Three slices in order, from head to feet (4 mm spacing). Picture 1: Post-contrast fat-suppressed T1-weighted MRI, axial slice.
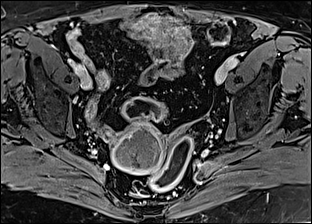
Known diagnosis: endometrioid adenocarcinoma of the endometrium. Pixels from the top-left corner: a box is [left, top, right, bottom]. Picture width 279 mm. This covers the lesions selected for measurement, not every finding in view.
Measured lesion:
- Tumor in the uterus: 44 × 38 mm; box [114, 126, 160, 170]
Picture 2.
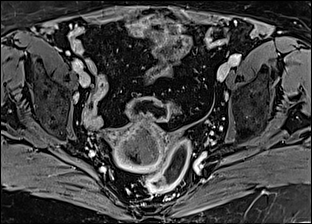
- Tumor in the uterus: 40 × 36 mm; box [118, 123, 158, 167]
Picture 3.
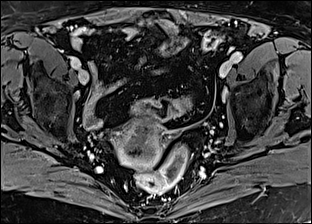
- Tumor in the uterus: 38 × 30 mm; box [123, 122, 154, 162]